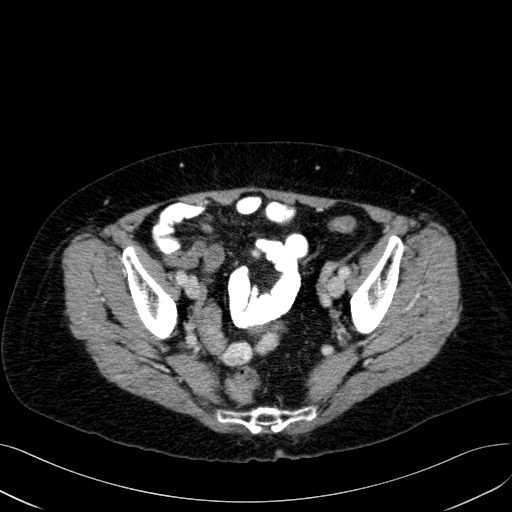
Picture 1: Axial slice of a CT, soft-tissue window (W 350, L 50).
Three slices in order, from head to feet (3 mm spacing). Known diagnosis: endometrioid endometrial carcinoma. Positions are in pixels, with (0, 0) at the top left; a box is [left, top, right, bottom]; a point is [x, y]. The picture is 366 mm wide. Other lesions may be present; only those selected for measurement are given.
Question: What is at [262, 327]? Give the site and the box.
Answer: Outer part of the outlined region in the uterus, 14 mm in long axis; box [247, 324, 265, 336].
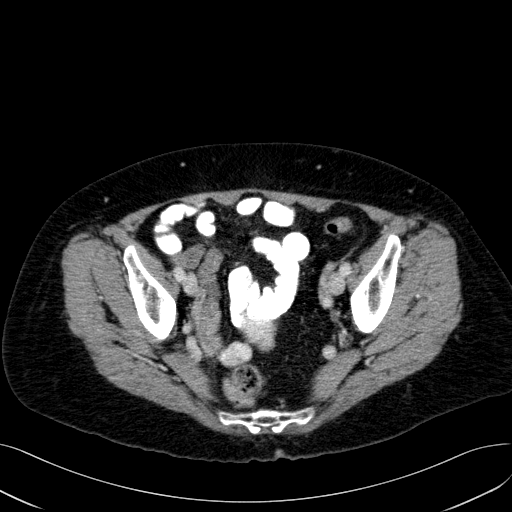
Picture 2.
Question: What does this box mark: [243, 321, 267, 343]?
Answer: Edge of the outlined region in the uterus, 19 × 18 mm.
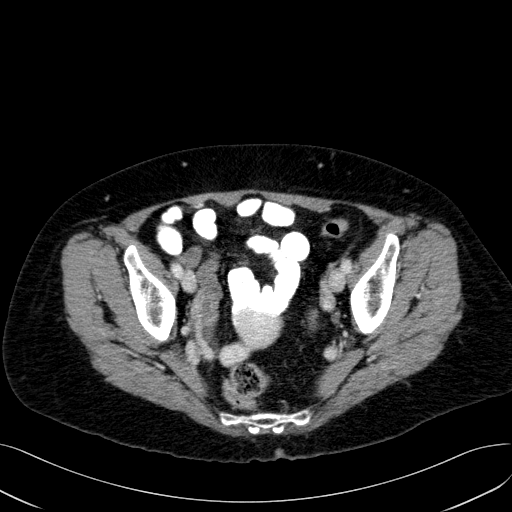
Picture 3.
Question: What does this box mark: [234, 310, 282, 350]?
Answer: Outlined region in the uterus, 35 × 27 mm, about 140 HU.